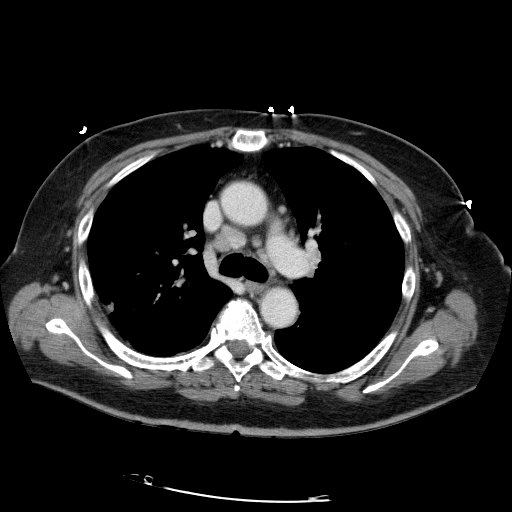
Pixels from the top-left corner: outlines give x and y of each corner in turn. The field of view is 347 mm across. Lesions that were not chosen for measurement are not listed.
[{"finding": "mediastinal lymph node", "details": "18 mm in short axis, averaging 100 HU", "outline": "<outline>223 225 228 225 237 229 244 234 246 239 245 243 242 246 224 251 215 249 213 246 213 242</outline>"}]
Contrast-enhanced CT, axial slice through the chest, soft-tissue window (W 350, L 50), mean of 3 thin slices.